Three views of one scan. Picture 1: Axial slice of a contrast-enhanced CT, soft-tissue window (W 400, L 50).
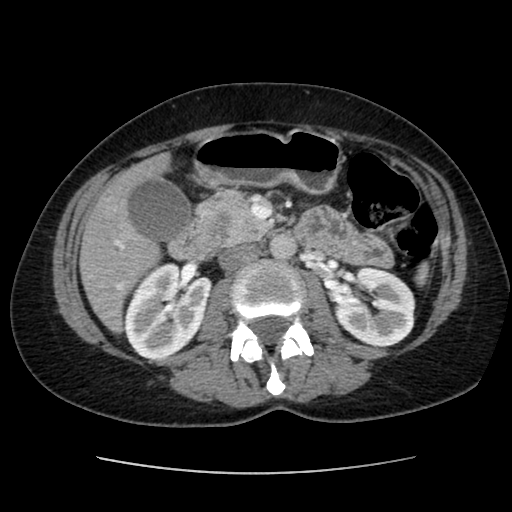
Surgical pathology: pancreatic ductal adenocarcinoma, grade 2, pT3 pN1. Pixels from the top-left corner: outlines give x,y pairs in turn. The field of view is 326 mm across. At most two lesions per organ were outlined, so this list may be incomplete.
The picture shows a pancreatic head mass, 22 × 17 mm, averaging 75 HU; outline (219,207,227,207,232,210,235,221,234,226,229,230,229,237,227,239,215,239,207,234,205,228,207,220,215,214,217,208).
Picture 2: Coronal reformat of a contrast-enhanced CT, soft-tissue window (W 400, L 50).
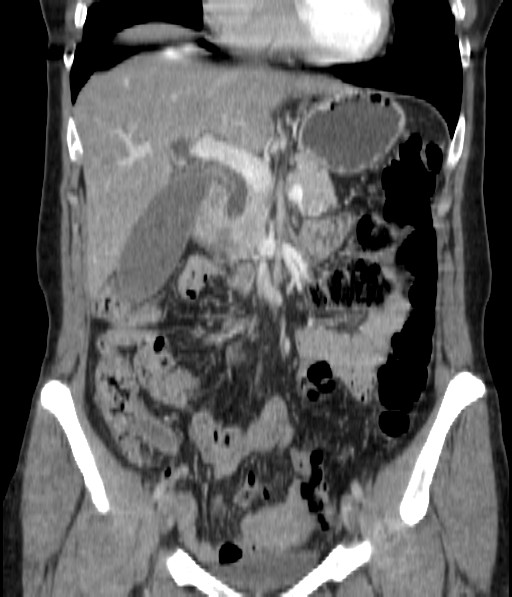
The picture shows a pancreatic head mass, 20 × 17 mm, mean 70 HU; outline (217,224,224,224,230,228,236,228,235,234,232,238,235,242,231,250,220,250,208,237,208,228).
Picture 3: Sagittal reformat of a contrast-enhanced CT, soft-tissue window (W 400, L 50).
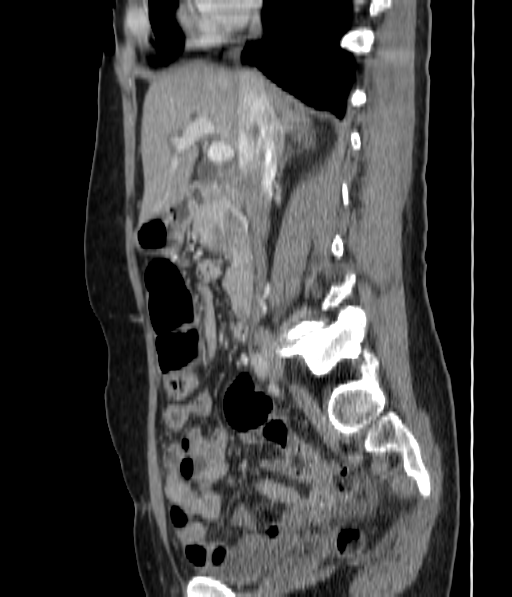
Pancreatic head mass: 21 × 17 mm, about 65 HU; outline (212,224,219,224,224,228,229,228,230,231,238,232,239,233,228,240,219,250,215,249,212,244,210,242,207,234,210,225).
Whole pancreatic head mass: 22 × 17 × 18 mm (long axis, short axis, height); volume about 2.5 mL.